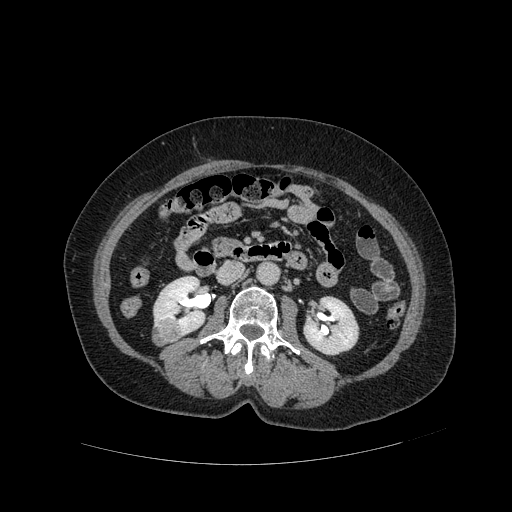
Picture 1: Contrast-enhanced CT (delayed phase), axial slice, soft-tissue window.
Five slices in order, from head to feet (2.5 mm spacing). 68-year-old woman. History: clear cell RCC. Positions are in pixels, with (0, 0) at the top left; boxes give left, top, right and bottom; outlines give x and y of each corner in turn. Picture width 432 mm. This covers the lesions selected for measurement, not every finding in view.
- Lesion in the right kidney: 28 × 23 mm; <outline>164 317 170 317 176 319 182 327 181 336 174 341 162 345 157 345 153 341 152 336 153 328 156 321</outline>
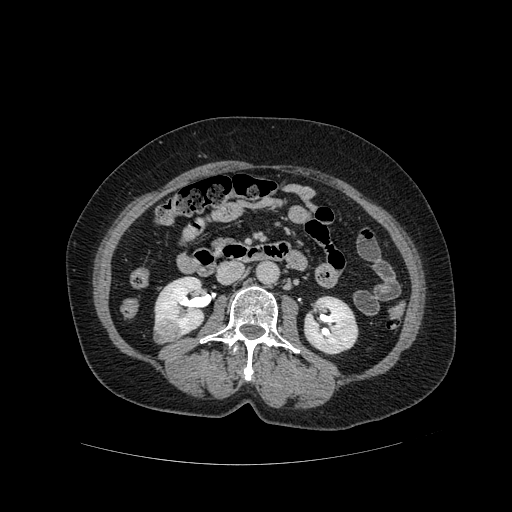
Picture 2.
- Lesion in the right kidney: 26 × 23 mm; <outline>167 316 178 320 182 329 182 333 178 339 160 343 155 341 154 327 158 319</outline>
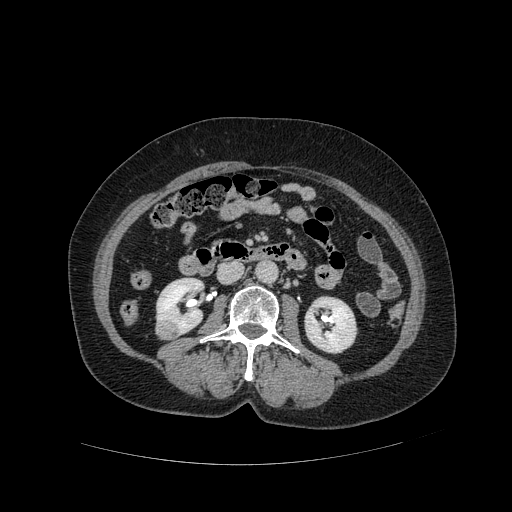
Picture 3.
- Lesion in the right kidney: 22 mm in long axis; <outline>163 318 173 319 179 324 180 331 178 336 174 338 161 339 156 336 155 330 157 322</outline>
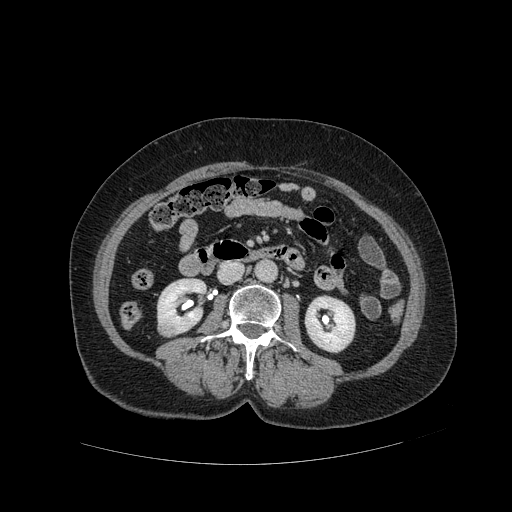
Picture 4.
- Lesion in the right kidney: 17 × 14 mm; <outline>170 321 175 323 177 329 176 334 172 336 162 335 158 330 159 322</outline>
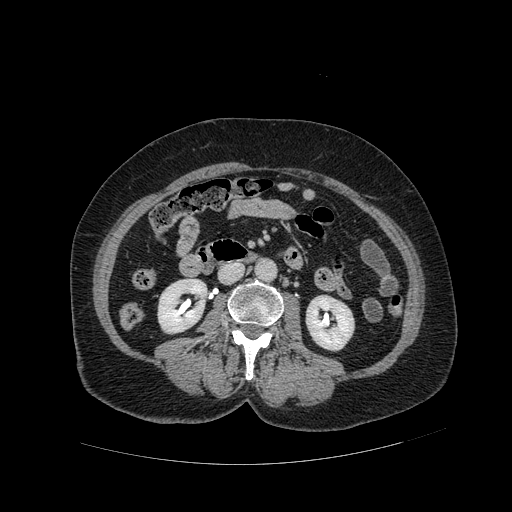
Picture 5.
- Outer part of the lesion in the right kidney: 11 mm in long axis; <box>162 324 173 333</box>